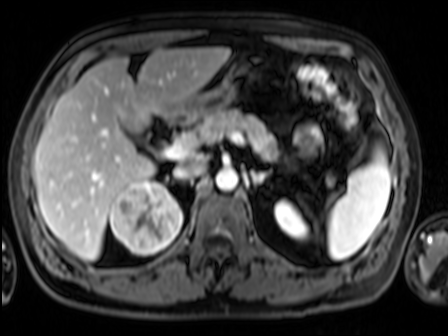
Picture 1: Axial slice of a post-contrast fat-suppressed T1-weighted MRI. 400 mm wide.
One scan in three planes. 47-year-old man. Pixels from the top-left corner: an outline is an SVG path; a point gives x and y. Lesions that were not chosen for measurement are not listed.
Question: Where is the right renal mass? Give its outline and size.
Answer: Outline M134 180H150L161 184L176 203L181 216L179 230L171 243L148 254H137L125 248L112 233L109 220L110 206L122 185Z, 6.8 × 6.4 cm.
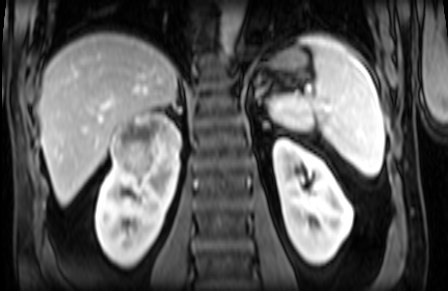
Picture 2: Coronal reformat of a post-contrast fat-suppressed T1-weighted MRI. 400 mm wide.
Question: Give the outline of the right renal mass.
Answer: Outline M146 112H162L178 128L181 142L170 156L150 172L135 175L126 172L114 161L109 143L112 132L117 126L136 115Z, 6.5 × 5.4 cm.
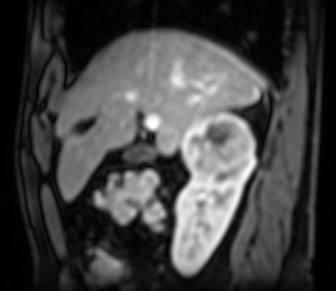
Picture 3: Post-contrast fat-suppressed T1-weighted MRI, sagittal reformat. 300 mm wide.
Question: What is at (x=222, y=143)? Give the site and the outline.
Answer: Right renal mass, 7.0 × 5.2 cm; outline M228 112L239 115L248 126L254 144L206 178H194L188 170L179 142L184 132L202 115Z.
Whole right renal mass: 6.8 × 6.4 × 6.0 cm (long axis, short axis, height); volume about 110 mL. Pathologic stage pT1b, which fits its size.
Tissue diagnosis of the right renal mass: renal cell carcinoma of the clear cell type.